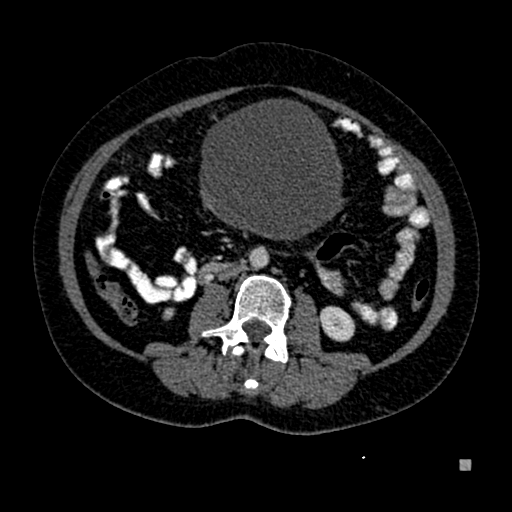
Picture 1: Venous-phase CT, axial slice, soft-tissue window (W 450, L 110).
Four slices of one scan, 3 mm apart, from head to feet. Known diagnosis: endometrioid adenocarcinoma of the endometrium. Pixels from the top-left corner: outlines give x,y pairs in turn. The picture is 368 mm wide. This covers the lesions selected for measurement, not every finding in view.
- Uterus: 107 mm in long axis, averaging 15 HU; outline (276,97,297,101,318,116,331,140,342,173,338,202,327,221,304,234,287,239,265,236,219,218,202,198,199,178,202,148,214,123,250,103)
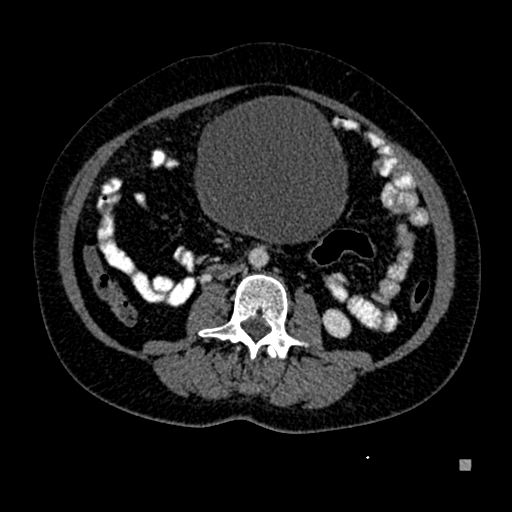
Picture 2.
- Uterus (wall and tumor together): 113 mm in long axis, mean 15 HU; outline (258,96,285,96,300,100,316,109,329,126,341,153,346,172,342,206,329,225,307,238,284,242,264,239,231,228,207,213,198,199,195,174,198,149,204,131,214,118)
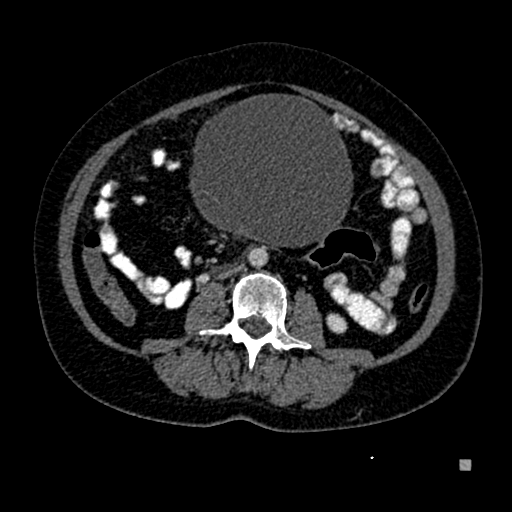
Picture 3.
- Uterus (wall and tumor together): 120 × 110 mm, mean 20 HU; outline (286,95,304,99,325,112,342,143,351,174,347,208,333,228,310,242,289,246,267,243,227,231,202,213,194,199,190,180,194,148,201,129,210,117,238,101,256,96)
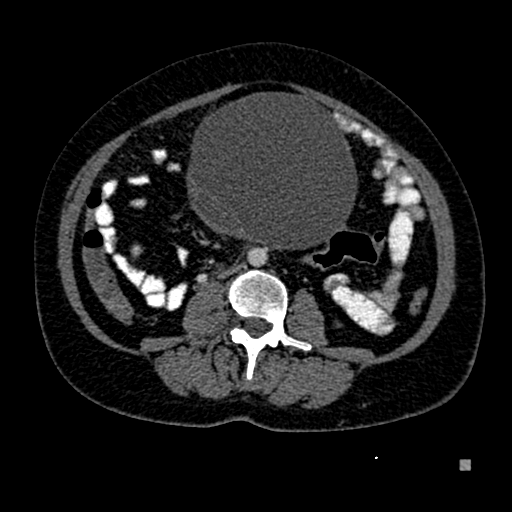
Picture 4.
- Uterus (wall and tumor together): 125 × 116 mm, about 20 HU; outline (260,93,294,94,308,98,323,107,330,114,348,146,355,171,356,191,351,210,342,225,316,244,288,248,275,247,221,233,205,224,193,207,186,179,191,160,191,146,197,130,206,117,237,99)